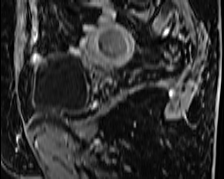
Sagittal reformat of a post-contrast fat-suppressed T1-weighted MRI.
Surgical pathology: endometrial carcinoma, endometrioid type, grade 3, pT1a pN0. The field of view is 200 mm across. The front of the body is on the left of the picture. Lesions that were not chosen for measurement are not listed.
The uterus with the tumor inside it is seen (4.4 × 4.1 cm).